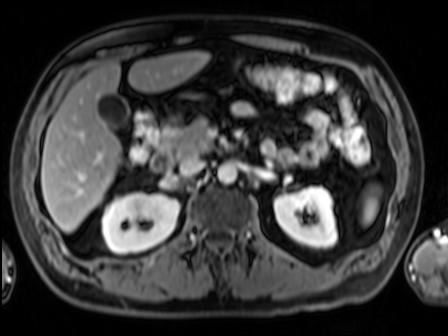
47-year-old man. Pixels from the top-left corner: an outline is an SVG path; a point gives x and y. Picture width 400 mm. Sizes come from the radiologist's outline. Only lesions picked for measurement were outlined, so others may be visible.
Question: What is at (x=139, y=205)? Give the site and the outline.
Answer: Edge of the right renal mass, 24 × 17 mm; outline M138 193L146 194L149 201V205L146 210L136 213H131L126 211L123 204L127 196Z.
Post-contrast fat-suppressed T1-weighted MRI, axial slice.